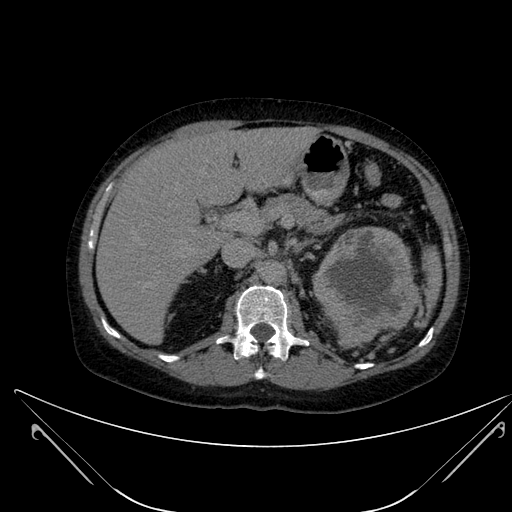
Picture 1: Axial slice of a contrast-enhanced CT (delayed phase), soft-tissue window (W 400, L 90), mean of 3 thin slices.
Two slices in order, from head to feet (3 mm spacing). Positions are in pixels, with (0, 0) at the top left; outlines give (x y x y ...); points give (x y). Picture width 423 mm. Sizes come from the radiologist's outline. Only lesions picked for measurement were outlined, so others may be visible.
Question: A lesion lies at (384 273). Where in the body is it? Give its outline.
Answer: Left renal mass, 103 × 88 mm, averaging 50 HU; outline (359 227 384 228 400 236 408 249 418 294 416 306 406 324 382 330 368 342 348 347 340 343 338 332 326 317 322 303 316 296 313 279 331 246 342 234).
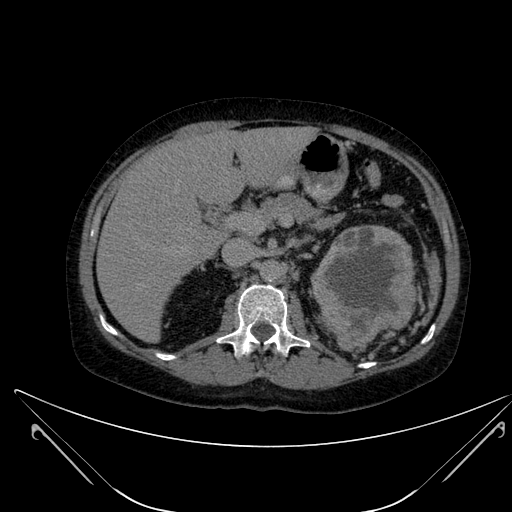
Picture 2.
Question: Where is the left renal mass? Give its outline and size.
Answer: Outline (357 225 383 226 400 234 411 247 416 292 413 311 404 326 383 328 364 350 356 348 350 352 339 347 335 335 323 325 320 307 314 298 311 277 335 237 342 231), 108 × 88 mm, about 50 HU.
Pathology of the left renal mass: clear cell RCC.